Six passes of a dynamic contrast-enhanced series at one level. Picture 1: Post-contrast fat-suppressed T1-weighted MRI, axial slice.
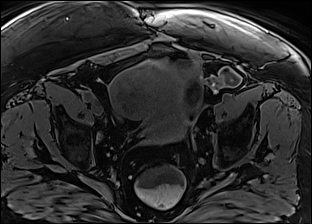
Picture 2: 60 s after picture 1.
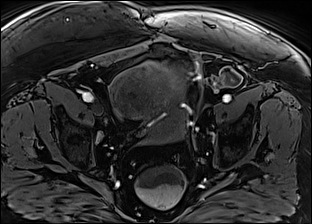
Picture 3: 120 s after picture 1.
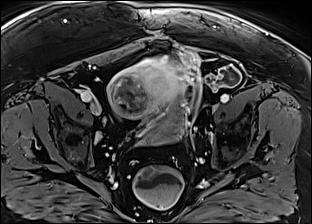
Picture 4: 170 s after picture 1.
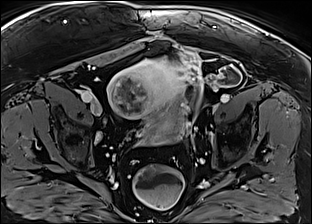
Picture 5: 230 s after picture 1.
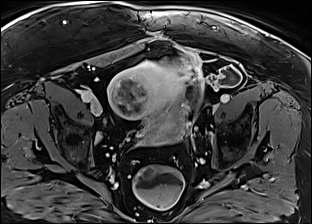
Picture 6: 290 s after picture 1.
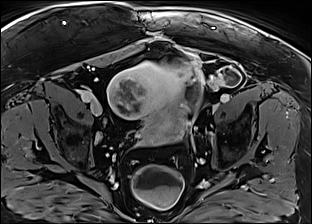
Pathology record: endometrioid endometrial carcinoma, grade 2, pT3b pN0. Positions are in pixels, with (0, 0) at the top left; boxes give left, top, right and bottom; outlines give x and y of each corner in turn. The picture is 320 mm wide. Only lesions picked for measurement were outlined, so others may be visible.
- Outer part of the pelvic lymph node: 6 mm in short axis; <box>102 117 107 124</box>
- Uterus (wall and tumor together): 116 mm in long axis; <outline>188 53 199 56 203 74 203 93 199 111 189 131 175 143 133 147 142 136 147 117 129 119 119 116 112 111 106 92 111 79 119 72 146 60 156 63 165 58</outline>